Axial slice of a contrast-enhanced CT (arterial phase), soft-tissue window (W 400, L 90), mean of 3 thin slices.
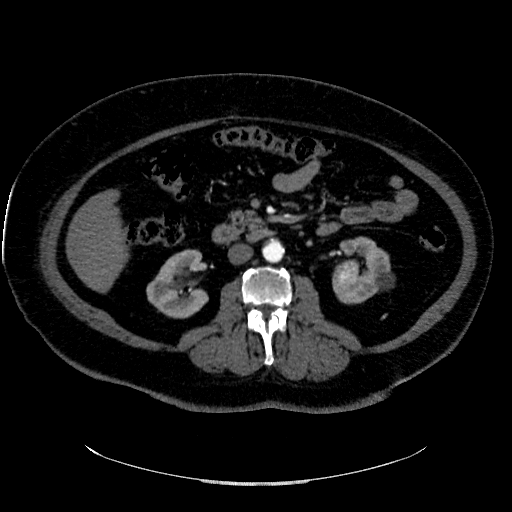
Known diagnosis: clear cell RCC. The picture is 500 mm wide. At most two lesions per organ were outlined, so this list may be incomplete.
FINDINGS: Mass in the left kidney: 31 × 24 mm, averaging 115 HU.